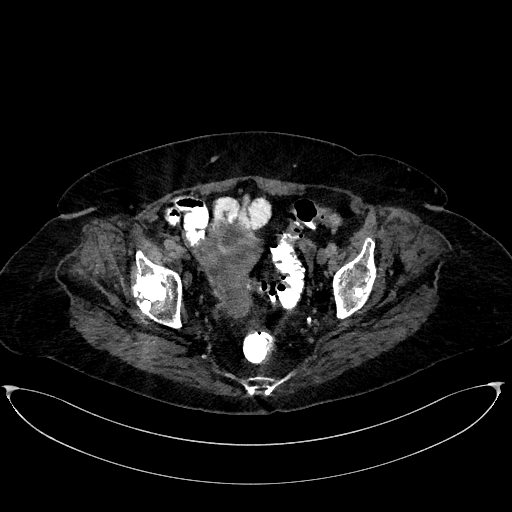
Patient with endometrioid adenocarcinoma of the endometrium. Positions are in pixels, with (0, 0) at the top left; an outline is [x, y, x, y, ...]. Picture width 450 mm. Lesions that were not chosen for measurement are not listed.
[{"finding": "tumor-bearing uterus", "details": "84 mm in long axis", "outline": "[231, 222, 249, 229, 258, 240, 261, 249, 247, 274, 251, 300, 244, 316, 233, 314, 222, 306, 196, 256, 201, 241]"}]
Axial slice of a venous-phase CT, soft-tissue window (W 400, L 90).